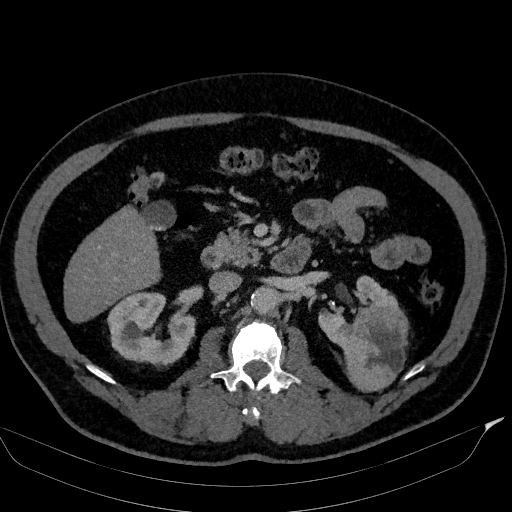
Picture 1: Axial slice of a venous-phase CT, soft-tissue window (W 400, L 90).
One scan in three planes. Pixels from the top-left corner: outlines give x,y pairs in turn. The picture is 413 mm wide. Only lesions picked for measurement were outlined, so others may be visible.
A mass in the left kidney is seen (81 × 57 mm); outline (393,296,407,322,406,343,403,349,405,359,390,384,374,391,362,391,349,378,345,353,338,342,338,333,342,325,352,322,362,308,380,297).
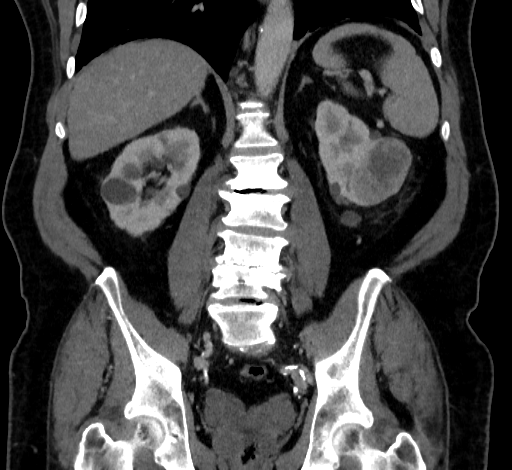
Picture 2: Contrast-enhanced CT (venous phase), coronal reformat, soft-tissue window (W 400, L 90).
A mass in the left kidney is seen (62 × 53 mm); outline (377,131,384,136,401,140,411,157,399,188,378,203,365,204,353,200,343,180,337,176,340,164,349,157,351,140).
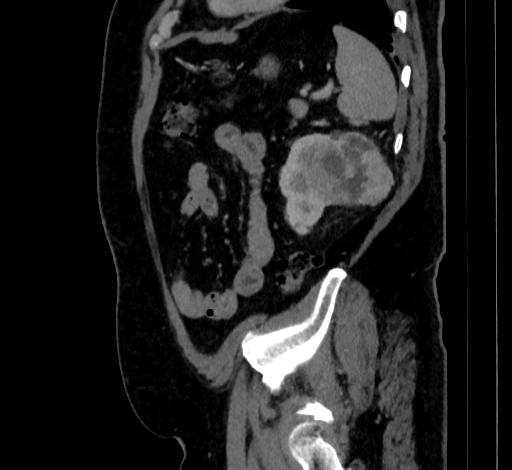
Picture 3: Venous-phase CT, sagittal reformat, soft-tissue window.
A mass in the left kidney is seen (88 × 63 mm); outline (335,131,354,131,365,135,372,140,391,171,392,181,387,195,376,204,334,204,313,197,302,188,302,164,290,157,290,147,297,140).
Over the whole scan the mass in the left kidney measures 81 × 57 mm across and 60 mm from top to bottom, about 140 mL.
The mass in the left kidney proved to be clear cell RCC.